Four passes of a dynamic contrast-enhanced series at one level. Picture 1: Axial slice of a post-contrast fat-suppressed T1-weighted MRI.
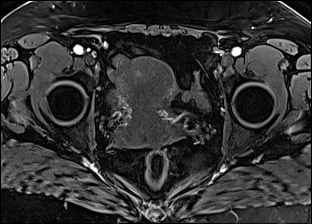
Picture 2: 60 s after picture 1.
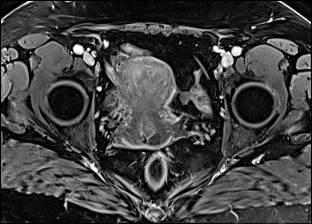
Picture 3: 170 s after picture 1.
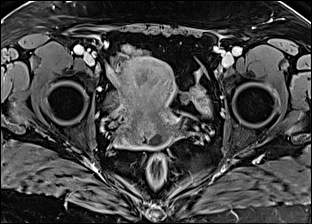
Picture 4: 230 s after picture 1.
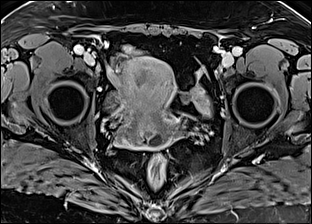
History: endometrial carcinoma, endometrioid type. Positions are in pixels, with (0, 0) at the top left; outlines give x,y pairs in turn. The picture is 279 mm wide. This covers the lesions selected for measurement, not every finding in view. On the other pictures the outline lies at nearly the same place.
[{"finding": "uterus (wall and tumor together)", "details": "82 × 48 mm", "outline": "(140,57,153,57,166,63,170,68,175,82,173,96,165,112,171,123,172,133,165,143,157,146,131,144,126,141,123,134,131,109,121,87,121,76,126,63)"}]
Signal of the uterus (wall and tumor together), relative to picture 1: 1.7× on picture 2, 1.9× on picture 3 and 1.9× on picture 4.